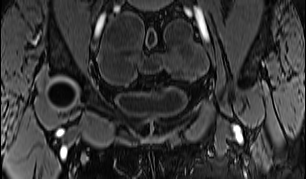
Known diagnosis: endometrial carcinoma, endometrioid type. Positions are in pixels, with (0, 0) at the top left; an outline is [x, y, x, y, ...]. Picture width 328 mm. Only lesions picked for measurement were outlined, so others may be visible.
A right ovarian mass is seen (8.4 cm in long axis); outline [128, 9, 137, 13, 143, 22, 143, 55, 134, 67, 133, 81, 126, 85, 111, 85, 101, 76, 96, 58, 106, 23, 118, 13]. Left ovarian mass: 7.6 × 6.2 cm; outline [175, 17, 190, 23, 192, 33, 191, 40, 187, 42, 199, 43, 208, 58, 207, 71, 201, 77, 197, 77, 193, 70, 180, 75, 171, 75, 164, 68, 151, 74, 139, 71, 138, 66, 152, 52, 166, 54, 169, 51, 163, 34, 168, 22].
Post-contrast fat-suppressed T1-weighted MRI, coronal reformat.